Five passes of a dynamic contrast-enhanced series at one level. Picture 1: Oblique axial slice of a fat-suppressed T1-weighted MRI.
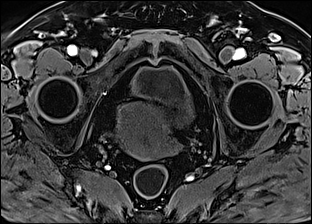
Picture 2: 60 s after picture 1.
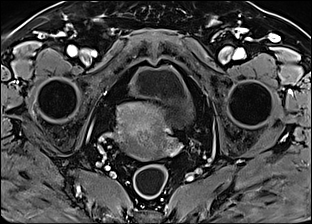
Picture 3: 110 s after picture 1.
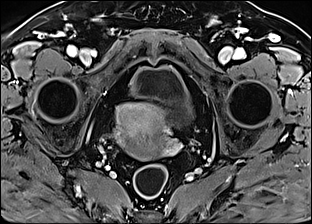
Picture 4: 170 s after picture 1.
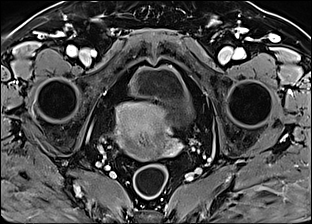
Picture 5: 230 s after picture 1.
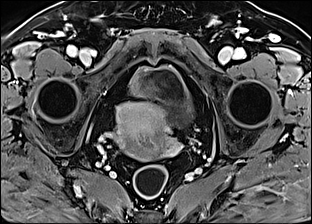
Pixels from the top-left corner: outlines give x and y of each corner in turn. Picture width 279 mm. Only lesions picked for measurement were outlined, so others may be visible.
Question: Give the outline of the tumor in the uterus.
Answer: <outline>139 114 146 114 151 117 152 137 149 143 142 145 133 141 123 125 123 121 125 117</outline>, 3.1 cm in long axis.
Pathology of the tumor in the uterus: endometrioid endometrial carcinoma.